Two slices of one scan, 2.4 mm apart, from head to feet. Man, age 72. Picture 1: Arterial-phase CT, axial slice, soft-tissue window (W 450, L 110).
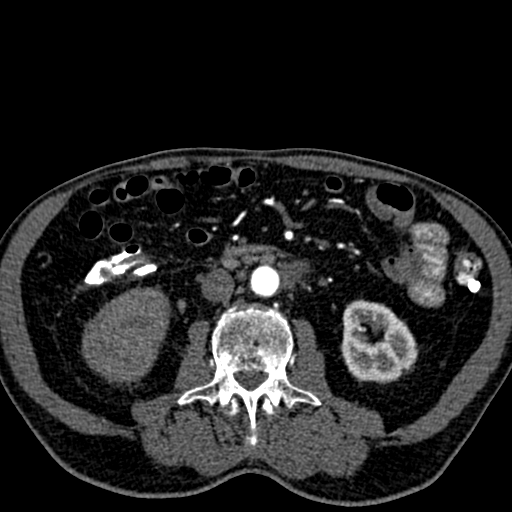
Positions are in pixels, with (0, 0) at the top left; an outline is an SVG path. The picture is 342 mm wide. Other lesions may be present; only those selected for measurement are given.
Region outlined for the tumor in the right kidney: 7.0 × 5.1 cm, mean 65 HU; outline M142 287L158 290L168 306V324L150 370L130 383L114 382L99 376L84 363L80 351L81 337L87 325L115 297Z. The outer part of the para-aortic lymph node is seen (0.8 cm in short axis); outline M301 261H306L309 264V270L305 273H299L295 270L296 263Z.
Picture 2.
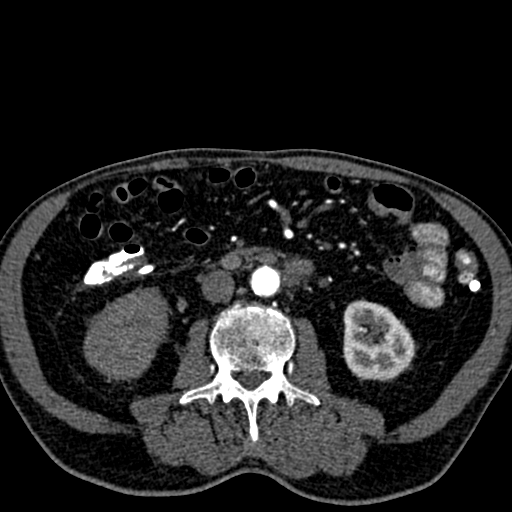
Region outlined for the tumor in the right kidney: 7.0 × 4.7 cm, mean 60 HU; outline M152 287L159 288L166 307L167 325L148 367L134 378L119 380L101 374L88 365L83 353L84 337L100 313L116 299L130 292Z. A para-aortic lymph node is seen (1.3 cm in short axis, about 60 HU); outline M306 258L313 261L314 268L311 274L299 277L289 273L288 264L294 259Z.
Tissue diagnosis of the tumor in the right kidney: renal cell carcinoma of the clear cell type.